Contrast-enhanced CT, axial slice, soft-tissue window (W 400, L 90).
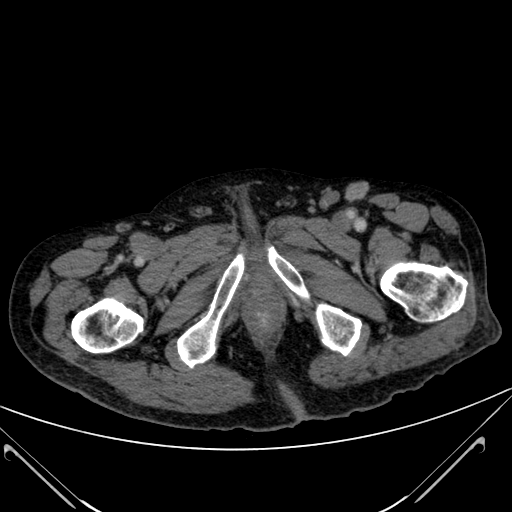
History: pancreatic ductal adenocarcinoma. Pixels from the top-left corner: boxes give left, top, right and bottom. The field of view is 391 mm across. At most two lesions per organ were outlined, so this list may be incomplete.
FINDINGS: The picture shows an inguinal lymph node, 14 mm in short axis; <box>345 181 368 200</box>.